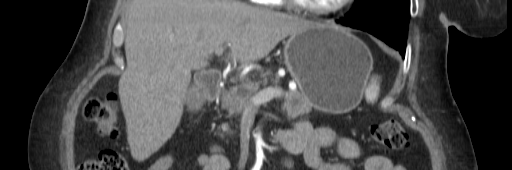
Coronal reformat of an arterial-phase CT, soft-tissue window.
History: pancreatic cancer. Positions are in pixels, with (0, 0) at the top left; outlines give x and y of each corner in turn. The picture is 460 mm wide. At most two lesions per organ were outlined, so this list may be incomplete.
[{"finding": "pancreatic mass", "details": "29 mm in long axis", "outline": "<outline>251 98 248 100 250 102 246 103 248 105 243 107 243 109 240 112 229 112 220 102 223 100 220 99</outline>"}]